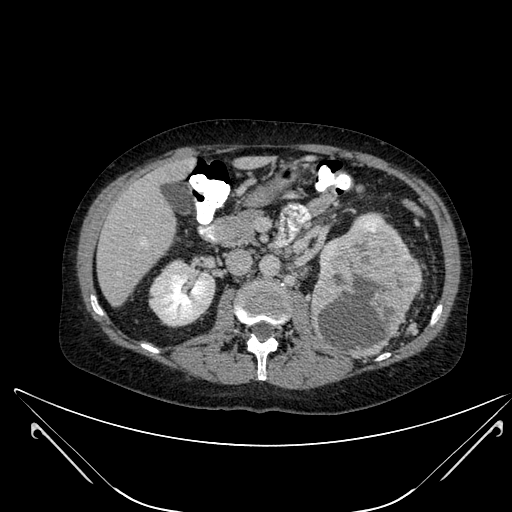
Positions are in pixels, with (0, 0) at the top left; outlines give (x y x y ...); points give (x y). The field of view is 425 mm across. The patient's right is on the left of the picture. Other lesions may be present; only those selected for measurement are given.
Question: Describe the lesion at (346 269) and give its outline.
Answer: Left renal mass, 11.3 × 8.0 cm, averaging 70 HU; outline (373 226 391 228 400 235 416 262 421 276 420 285 404 317 380 350 363 355 331 349 318 339 310 316 313 291 330 250 348 231).
Tissue diagnosis of the left renal mass: renal cell carcinoma of the clear cell type.
Contrast-enhanced CT (venous phase), axial slice, soft-tissue window (W 350, L 50).